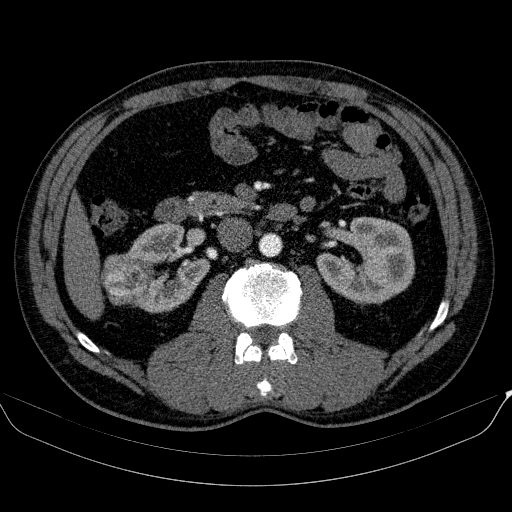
Picture 1: Contrast-enhanced CT (arterial phase), axial slice, soft-tissue window (W 400, L 90).
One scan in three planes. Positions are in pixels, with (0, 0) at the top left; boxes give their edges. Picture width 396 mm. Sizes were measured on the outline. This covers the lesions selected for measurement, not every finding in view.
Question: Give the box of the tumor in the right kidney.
Answer: Box (left=100, top=253, right=153, bottom=306), 44 × 40 mm, mean 85 HU.
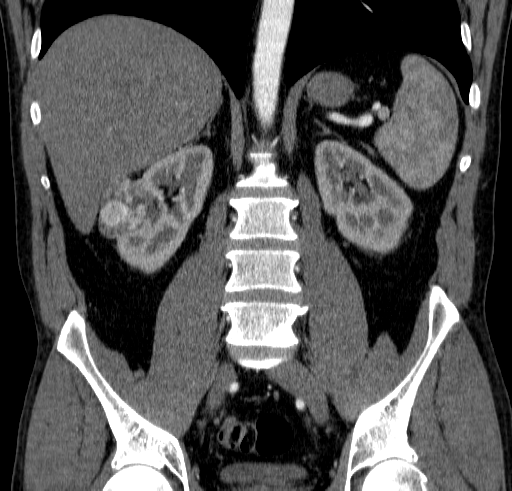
Picture 2: Coronal reformat of a contrast-enhanced CT (arterial phase), soft-tissue window (W 400, L 90).
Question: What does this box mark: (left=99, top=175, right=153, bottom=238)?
Answer: Tumor in the right kidney, 52 × 40 mm, about 90 HU.
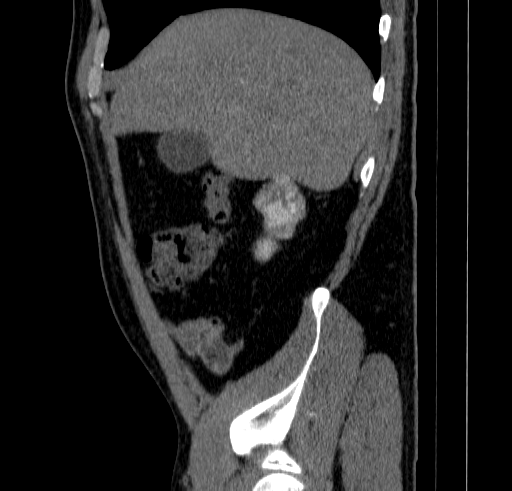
Picture 3: Sagittal reformat of a contrast-enhanced CT (arterial phase), soft-tissue window (W 400, L 90).
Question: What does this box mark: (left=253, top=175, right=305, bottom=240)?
Answer: Tumor in the right kidney, 52 × 39 mm, averaging 95 HU.
Whole tumor in the right kidney: 44 × 40 mm across and 51 mm from top to bottom; volume about 34 mL.
The tumor in the right kidney proved to be clear cell renal cell carcinoma.